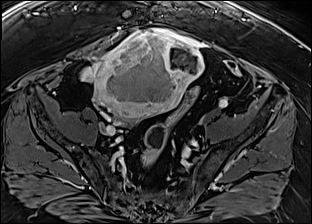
Post-contrast fat-suppressed T1-weighted MRI, axial slice.
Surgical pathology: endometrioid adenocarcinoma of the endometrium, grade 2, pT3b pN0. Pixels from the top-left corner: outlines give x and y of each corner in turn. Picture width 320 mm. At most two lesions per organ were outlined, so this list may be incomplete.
[{"finding": "uterus with the tumor inside it", "details": "12.3 × 8.8 cm", "outline": "<outline>153 30 197 48 202 56 203 71 190 82 174 107 125 127 107 121 94 106 91 98 95 77 102 61 137 31</outline>"}]